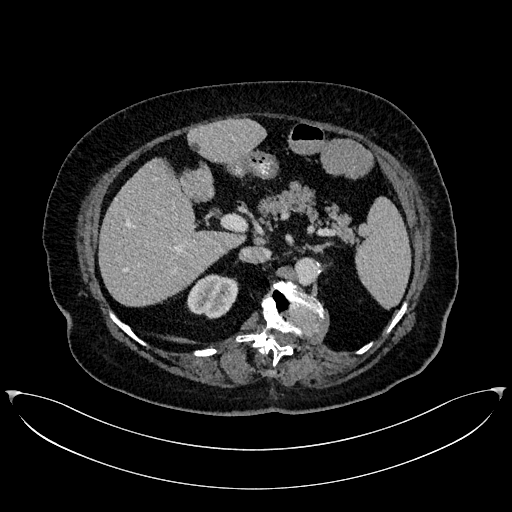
Picture 1: Venous-phase CT, axial slice, soft-tissue window (W 360, L 60).
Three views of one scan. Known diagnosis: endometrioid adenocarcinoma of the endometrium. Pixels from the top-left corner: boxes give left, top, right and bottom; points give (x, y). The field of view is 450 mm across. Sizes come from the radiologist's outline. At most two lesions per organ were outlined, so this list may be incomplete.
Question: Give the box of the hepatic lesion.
Answer: <box>189 141 199 151</box>, 1.1 × 0.9 cm, about 10 HU.
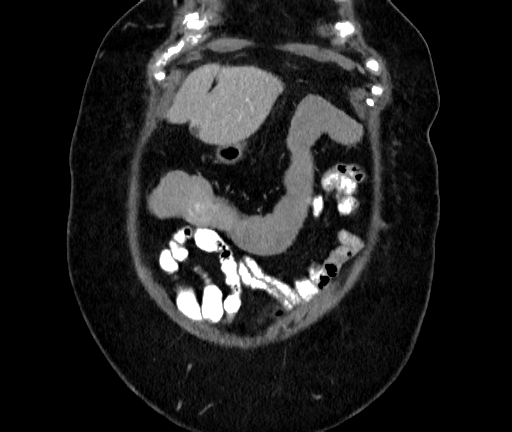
Picture 2: Venous-phase CT, coronal reformat, soft-tissue window (W 360, L 60).
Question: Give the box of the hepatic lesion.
Answer: <box>189 126 200 134</box>, 1.1 × 0.8 cm, about 5 HU.
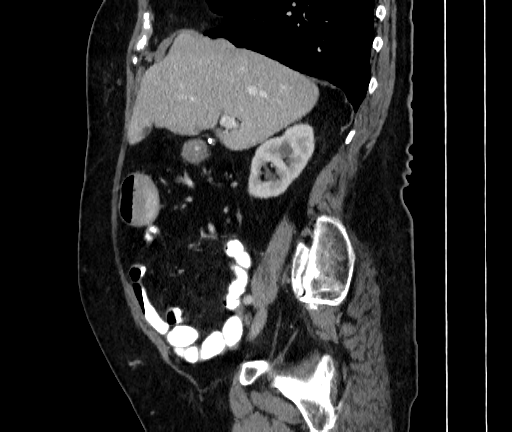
Picture 3: Sagittal reformat of a venous-phase CT, soft-tissue window (W 360, L 60).
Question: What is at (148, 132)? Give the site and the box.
Answer: Hepatic lesion, 1.0 cm in long axis, about 5 HU; <box>141 126 151 134</box>.
Over the whole scan the hepatic lesion measures 1.2 × 0.9 × 0.8 cm (long axis, short axis, height), about 0.5 mL.